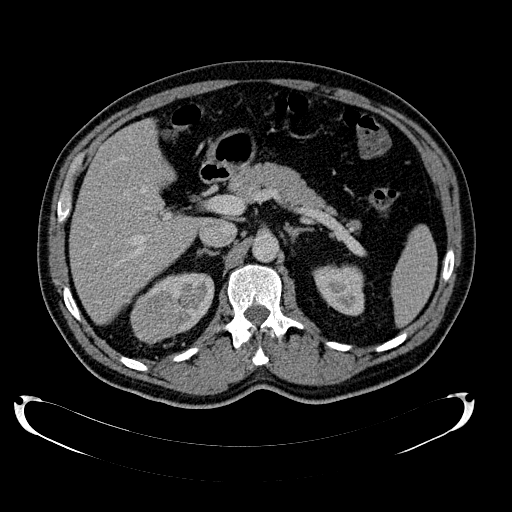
Venous-phase CT, axial slice, soft-tissue window (W 360, L 60), mean of 3 thin slices.
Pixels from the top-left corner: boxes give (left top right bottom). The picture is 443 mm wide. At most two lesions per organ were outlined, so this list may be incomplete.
[{"finding": "mass in the right kidney", "details": "4.3 × 4.1 cm", "box": "(131 296 177 342)"}]
Tissue diagnosis of the mass in the right kidney: renal cell carcinoma of the clear cell type.